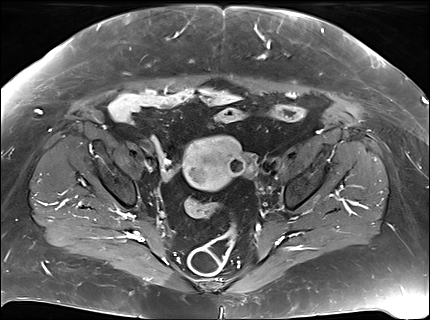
Post-contrast fat-suppressed T1-weighted MRI, axial slice.
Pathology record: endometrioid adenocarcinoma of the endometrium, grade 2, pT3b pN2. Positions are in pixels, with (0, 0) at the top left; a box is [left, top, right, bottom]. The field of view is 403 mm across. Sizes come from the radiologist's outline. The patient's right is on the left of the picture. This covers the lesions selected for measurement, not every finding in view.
The uterus with the tumor inside it is seen (6.2 cm in long axis); box [183, 135, 245, 191].